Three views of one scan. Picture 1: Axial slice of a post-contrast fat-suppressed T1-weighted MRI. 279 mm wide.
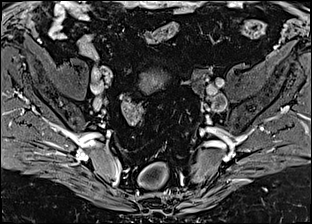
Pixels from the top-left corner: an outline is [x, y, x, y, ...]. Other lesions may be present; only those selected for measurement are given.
The picture shows the outer part of the uterus, 3.0 × 2.1 cm; outline [147, 69, 161, 69, 168, 73, 170, 76, 169, 80, 160, 88, 150, 94, 143, 92, 139, 87, 139, 77, 141, 73]. Left iliac lymph node: 1.8 × 1.5 cm; outline [219, 93, 222, 93, 225, 96, 227, 100, 227, 105, 222, 111, 215, 111, 212, 110, 211, 108, 212, 98, 215, 94].
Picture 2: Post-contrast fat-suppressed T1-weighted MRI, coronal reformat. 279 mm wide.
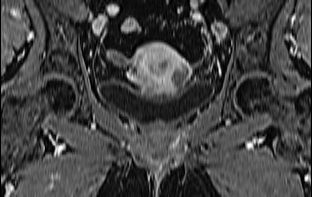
Tumor-bearing uterus: 5.6 × 4.7 cm; outline [166, 43, 188, 63, 192, 72, 191, 77, 177, 93, 147, 93, 137, 91, 138, 74, 132, 58, 140, 45]. A left iliac lymph node is seen (2.0 × 1.5 cm); outline [219, 20, 223, 21, 227, 29, 224, 40, 219, 42, 217, 41, 211, 29, 211, 24].
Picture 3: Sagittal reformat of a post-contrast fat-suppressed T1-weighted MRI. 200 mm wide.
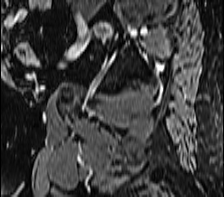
The picture shows a left iliac lymph node, 2.0 × 1.7 cm; outline [101, 20, 107, 20, 112, 27, 112, 33, 104, 41, 102, 41, 100, 37, 96, 37, 93, 29, 93, 24].
Over the whole scan the left iliac lymph node measures 1.8 × 1.5 cm across and 2.0 cm from top to bottom, about 2.3 mL.
Tissue diagnosis of the tumor in the uterus: endometrioid adenocarcinoma of the endometrium.